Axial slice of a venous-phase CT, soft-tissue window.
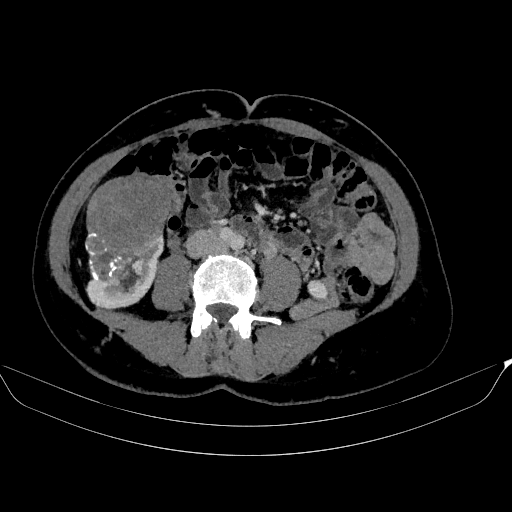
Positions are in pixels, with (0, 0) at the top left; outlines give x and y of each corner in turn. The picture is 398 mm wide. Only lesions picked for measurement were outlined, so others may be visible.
FINDINGS:
1. A lesion in the right kidney is seen (4.4 × 3.0 cm); <outline>95 234 104 242 123 252 128 268 128 274 126 277 105 281 95 279 91 274 89 256 85 246 87 235</outline>.
2. Mass in the right kidney: 6.9 × 5.8 cm; <outline>133 177 153 181 162 185 169 196 169 208 163 226 146 245 132 249 119 247 106 242 87 227 86 212 92 194 99 186 114 178</outline>.
IMPRESSION: Pathology of the mass in the right kidney: clear cell renal cell carcinoma.